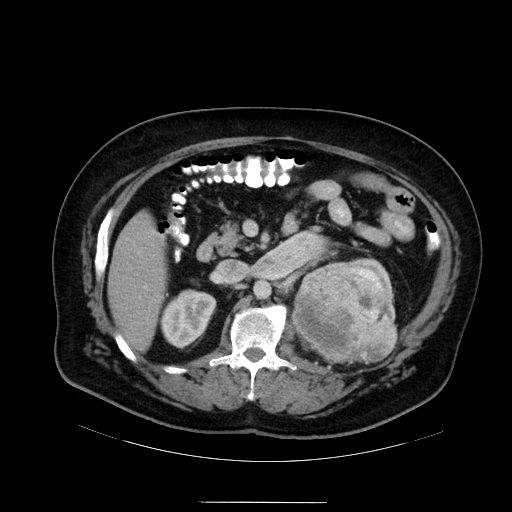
Picture 1: Axial slice of a contrast-enhanced CT, soft-tissue window (W 350, L 50).
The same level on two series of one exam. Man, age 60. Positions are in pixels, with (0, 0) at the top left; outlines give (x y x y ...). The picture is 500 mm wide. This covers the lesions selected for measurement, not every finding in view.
FINDINGS:
1. The picture shows a venous tumor thrombus, 92 mm in long axis, about 115 HU; outline (303 231 317 233 328 243 326 255 276 279 268 280 252 274 243 276 239 273 242 265 254 264 269 250).
2. The picture shows a mass in the left kidney, 111 mm in long axis, about 90 HU; outline (343 262 360 264 379 274 390 298 396 332 395 343 388 354 375 361 341 363 323 356 307 343 295 324 294 301 301 282 310 272).
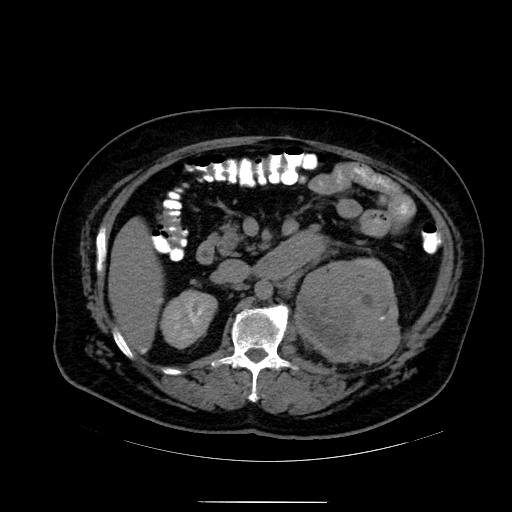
Picture 2: Delayed-phase CT, axial slice, soft-tissue window (W 400, L 90).
FINDINGS:
1. The picture shows a venous tumor thrombus, 79 × 32 mm, mean 65 HU; outline (304 232 317 234 327 245 324 256 291 275 267 278 252 274 256 261 283 242).
2. A mass in the left kidney is seen (113 × 102 mm, mean 60 HU); outline (335 261 353 261 372 265 387 273 395 294 399 339 398 346 385 360 377 362 334 361 321 354 300 335 295 323 295 309 303 281 309 272).
The mass in the left kidney measures 90 HU on picture 1 and 60 HU on picture 2 (delayed phase).
IMPRESSION: Tissue diagnosis of the mass in the left kidney: clear cell RCC.